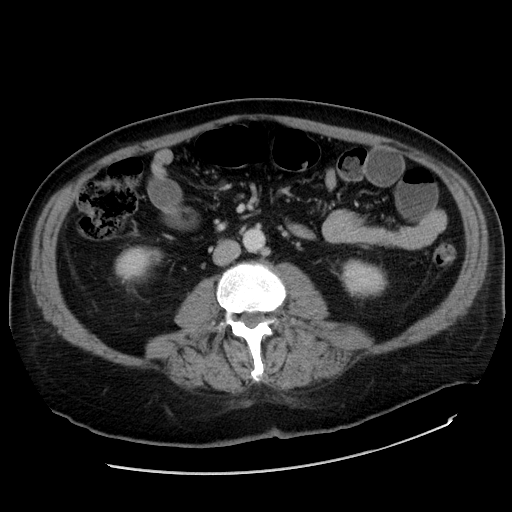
Picture 1: Contrast-enhanced CT, axial slice, soft-tissue window (W 350, L 50).
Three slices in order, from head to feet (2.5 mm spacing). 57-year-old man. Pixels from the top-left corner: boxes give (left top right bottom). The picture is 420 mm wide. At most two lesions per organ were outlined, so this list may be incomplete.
- Mesenteric lymph node: 0.7 cm in short axis; box (219 180 227 188)
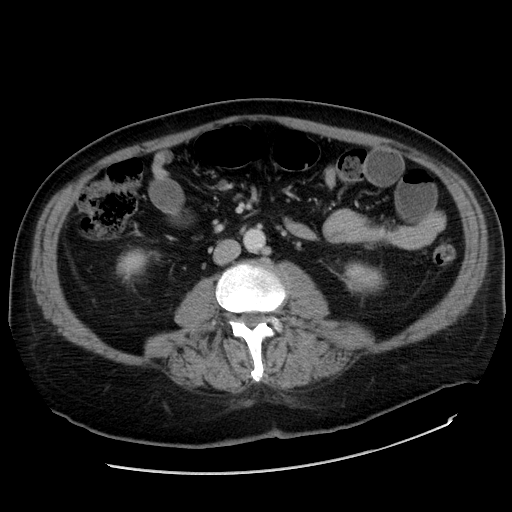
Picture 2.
- Mesenteric lymph node: 0.9 × 0.8 cm, mean 15 HU; box (219 180 228 189)
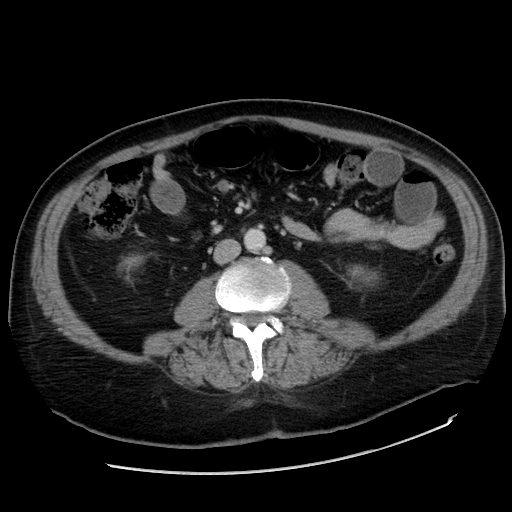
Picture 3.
- Mesenteric lymph node: 1.0 × 1.0 cm, averaging 25 HU; box (218 180 229 191)